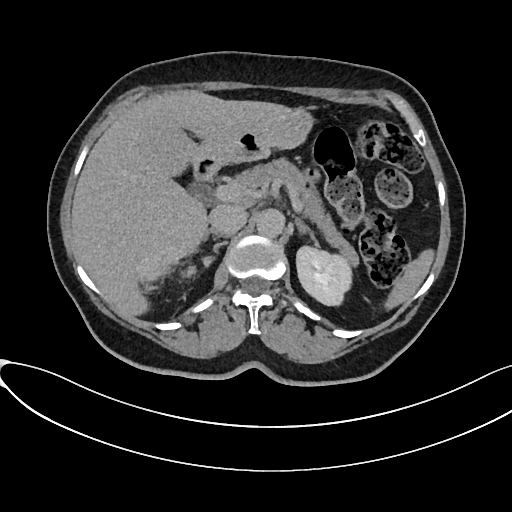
Picture 1: Axial slice of a contrast-enhanced CT (delayed phase), soft-tissue window (W 400, L 50).
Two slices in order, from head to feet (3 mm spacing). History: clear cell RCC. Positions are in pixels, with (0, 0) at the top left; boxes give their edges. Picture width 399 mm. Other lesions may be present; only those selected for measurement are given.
Outer part of the right renal mass: 2.4 × 2.0 cm; box (left=138, top=256, right=166, bottom=282). A left adrenal lesion is seen (0.8 × 0.6 cm); box (left=298, top=224, right=306, bottom=233).
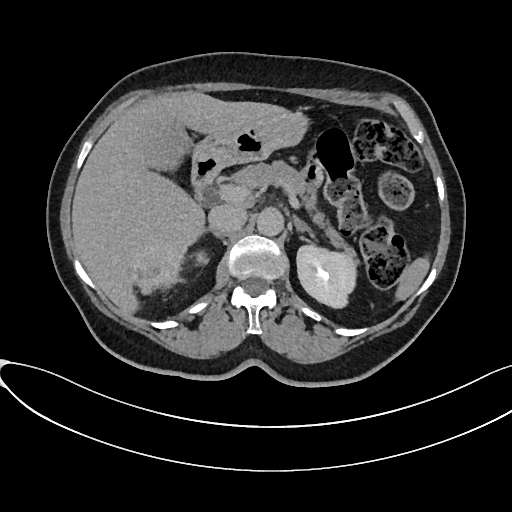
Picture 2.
The picture shows the outer part of the right renal mass, 4.1 × 3.4 cm; box (left=128, top=246, right=179, bottom=288).